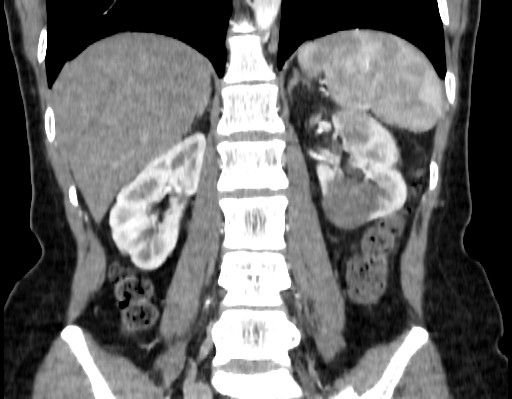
Coronal reformat of a contrast-enhanced CT, soft-tissue window (W 350, L 50).
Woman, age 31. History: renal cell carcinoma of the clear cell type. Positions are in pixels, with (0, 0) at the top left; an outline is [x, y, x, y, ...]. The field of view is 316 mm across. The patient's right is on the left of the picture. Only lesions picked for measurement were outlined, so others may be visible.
Selected for measurement:
- Tumor in the left kidney: 35 × 33 mm, about 50 HU; outline [336, 178, 356, 178, 373, 190, 376, 194, 377, 206, 372, 216, 358, 228, 344, 230, 326, 217, 321, 205, 330, 180]